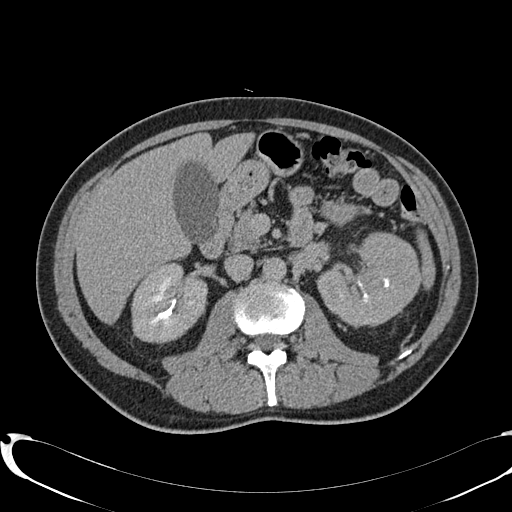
Picture 1: Delayed-phase CT, axial slice, soft-tissue window (W 400, L 40), mean of 3 thin slices.
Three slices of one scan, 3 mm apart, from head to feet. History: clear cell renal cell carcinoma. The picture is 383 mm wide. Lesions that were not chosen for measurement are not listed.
The edge of the outlined region in the left kidney is seen (2.9 cm in long axis).
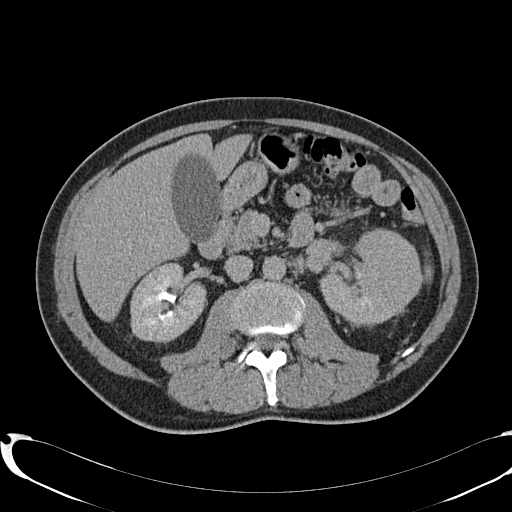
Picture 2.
The edge of the outlined region in the left kidney is seen (4.1 cm in long axis).
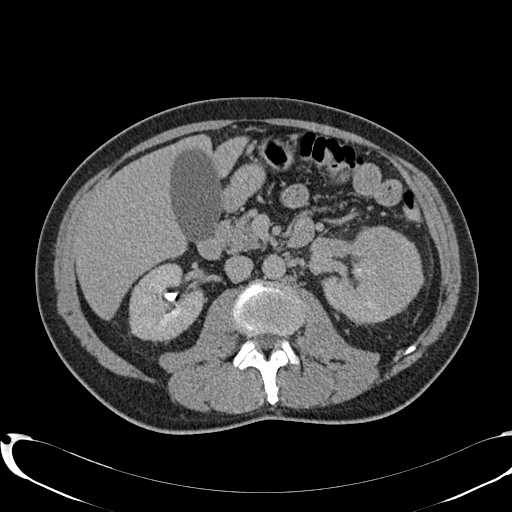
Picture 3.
Outlined region in the left kidney: 5.7 cm in long axis, averaging 75 HU.